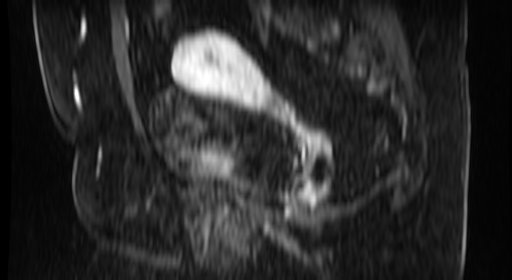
TECHNIQUE: Post-contrast fat-suppressed T1-weighted MRI, sagittal reformat.
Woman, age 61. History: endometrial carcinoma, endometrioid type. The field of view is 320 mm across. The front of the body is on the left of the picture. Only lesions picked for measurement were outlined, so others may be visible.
FINDINGS:
1. Outer part of the endometrial mass: 1.3 cm in long axis.
2. The picture shows a uterine lesion, 1.8 × 0.9 cm.